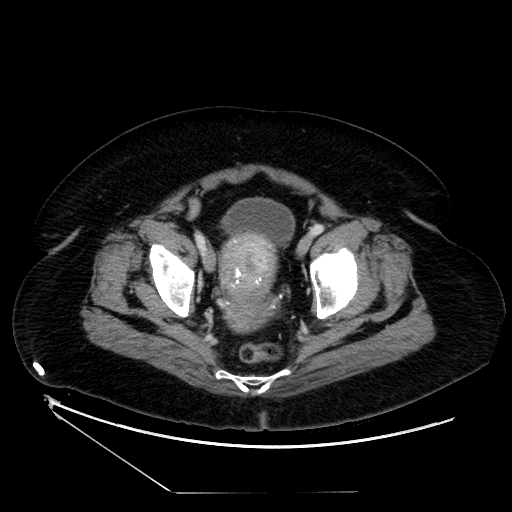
Axial slice of a contrast-enhanced CT, soft-tissue window (W 360, L 60).
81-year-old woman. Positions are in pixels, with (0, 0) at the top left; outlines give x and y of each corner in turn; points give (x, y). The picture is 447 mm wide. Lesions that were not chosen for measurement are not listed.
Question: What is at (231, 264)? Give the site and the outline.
Answer: Uterus (wall and tumor together), 9.1 × 5.1 cm, averaging 90 HU; <outline>252 231 265 236 273 245 276 265 270 289 277 308 275 315 268 322 249 332 238 333 229 328 224 315 228 303 219 284 217 262 220 250 228 238 242 232</outline>.